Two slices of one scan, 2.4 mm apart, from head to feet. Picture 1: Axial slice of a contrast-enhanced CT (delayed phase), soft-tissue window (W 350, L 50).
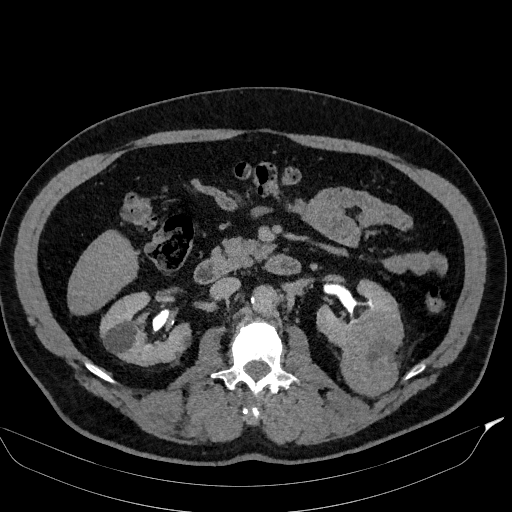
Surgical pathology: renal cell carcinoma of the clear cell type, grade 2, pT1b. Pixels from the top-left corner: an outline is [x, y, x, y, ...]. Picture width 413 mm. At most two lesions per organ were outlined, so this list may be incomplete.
Mass in the left kidney: 7.3 cm in long axis, averaging 45 HU; outline [384, 306, 397, 313, 402, 326, 402, 336, 395, 352, 398, 374, 387, 389, 377, 394, 365, 394, 354, 391, 343, 375, 338, 335, 344, 324, 366, 310].
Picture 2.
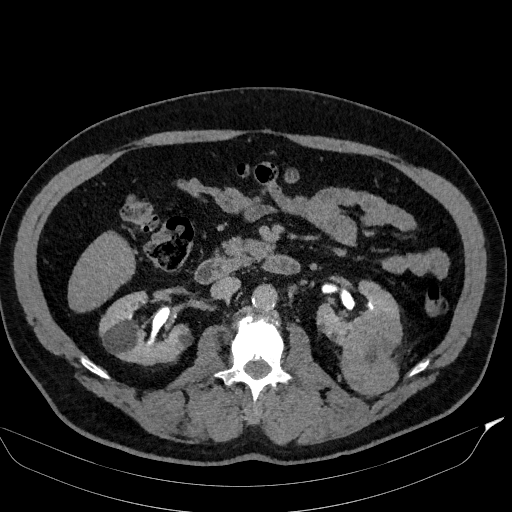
A mass in the left kidney is seen (7.2 × 5.0 cm, mean 45 HU); outline [382, 307, 396, 314, 401, 326, 400, 340, 392, 353, 398, 374, 391, 387, 379, 393, 366, 394, 355, 391, 343, 374, 341, 363, 343, 349, 337, 334, 342, 324, 356, 319, 369, 309].